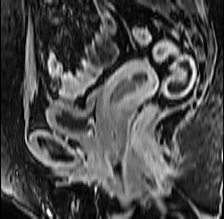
TECHNIQUE: Post-contrast fat-suppressed T1-weighted MRI, sagittal reformat.
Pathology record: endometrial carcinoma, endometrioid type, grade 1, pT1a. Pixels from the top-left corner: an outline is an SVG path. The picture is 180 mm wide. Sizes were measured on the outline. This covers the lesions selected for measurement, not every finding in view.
FINDINGS: The picture shows the tumor-bearing uterus, 59 mm in long axis; outline M134 57L147 60L159 82L152 96H146L138 106L127 110L122 118H103L102 96L106 80Z.